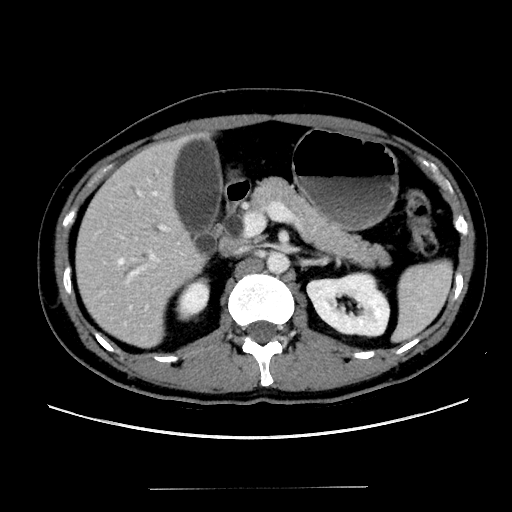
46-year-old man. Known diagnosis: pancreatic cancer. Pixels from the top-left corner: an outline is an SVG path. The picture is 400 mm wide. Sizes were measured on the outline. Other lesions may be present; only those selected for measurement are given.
FINDINGS: Perihepatic lymph node: 23 × 13 mm; outline M223 237L239 238L247 241L246 245L223 254H221L219 249V240Z.
Contrast-enhanced CT, axial slice, soft-tissue window (W 300, L 70).